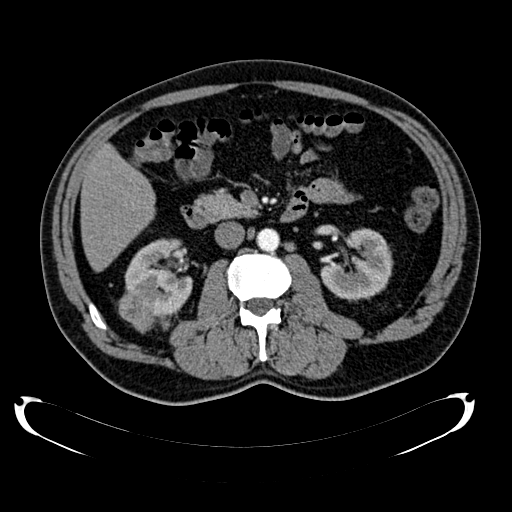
Picture 1: Axial slice of a contrast-enhanced CT (arterial phase), soft-tissue window (W 350, L 50), mean of 3 thin slices.
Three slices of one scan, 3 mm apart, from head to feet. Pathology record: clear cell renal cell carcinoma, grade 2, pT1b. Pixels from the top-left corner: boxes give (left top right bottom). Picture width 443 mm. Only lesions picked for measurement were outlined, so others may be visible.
- Right renal mass (part 1 of 2): 3.6 × 2.7 cm; box (119 293 155 330)
- Right renal mass (part 2 of 2): 1.2 × 0.8 cm; box (160 315 169 328)
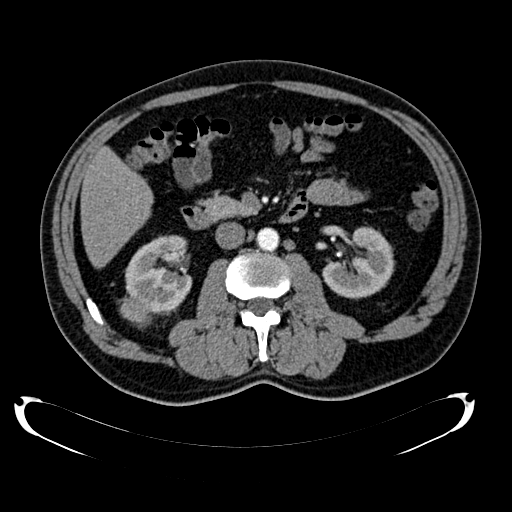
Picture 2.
- Edge of the right renal mass: 2.9 × 2.1 cm; box (121 298 151 324)
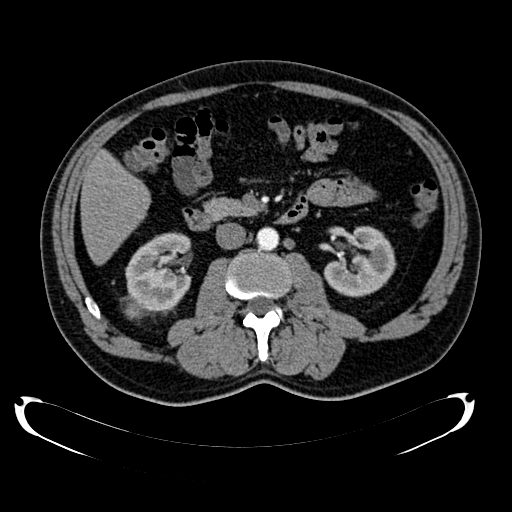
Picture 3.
- Outer part of the right renal mass: 1.7 cm in long axis; box (126 300 142 317)